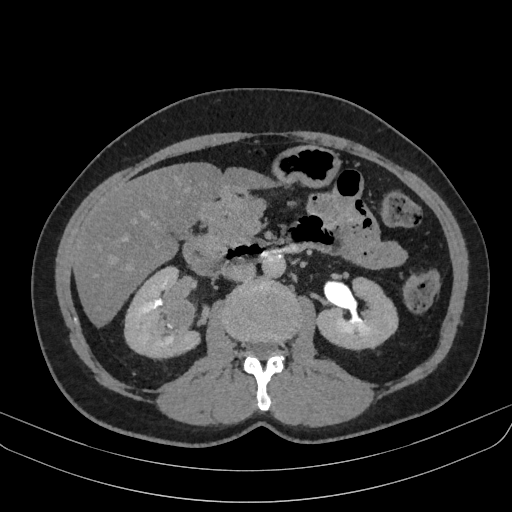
Picture 1: Axial slice of a delayed-phase CT, soft-tissue window (W 400, L 50).
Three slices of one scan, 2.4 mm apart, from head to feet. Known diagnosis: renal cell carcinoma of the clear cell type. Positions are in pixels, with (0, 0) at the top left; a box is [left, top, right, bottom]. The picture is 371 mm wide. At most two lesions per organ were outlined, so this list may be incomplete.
A right renal mass is seen (32 × 20 mm, about 60 HU); box [164, 286, 194, 328].
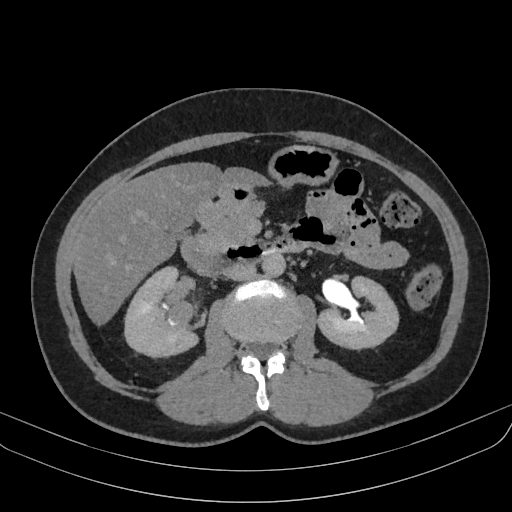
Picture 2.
The picture shows the outer part of the right renal mass, 20 × 17 mm; box [170, 299, 193, 324].
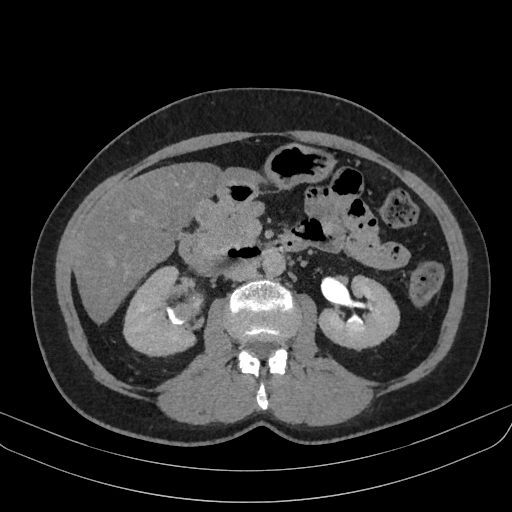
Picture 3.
The picture shows the edge of the right renal mass, 12 mm in long axis; box [175, 303, 190, 318].